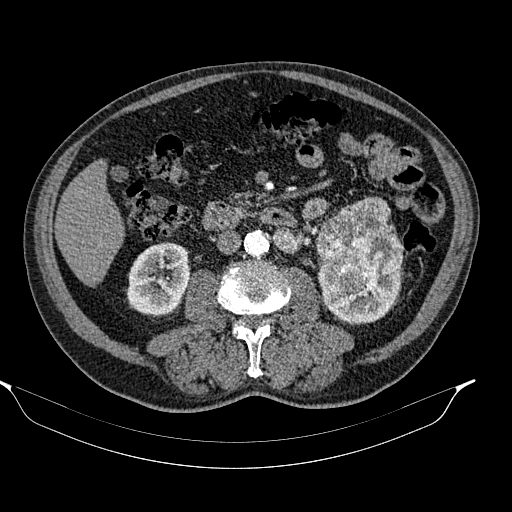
Picture 1: Contrast-enhanced CT (arterial phase), axial slice, soft-tissue window.
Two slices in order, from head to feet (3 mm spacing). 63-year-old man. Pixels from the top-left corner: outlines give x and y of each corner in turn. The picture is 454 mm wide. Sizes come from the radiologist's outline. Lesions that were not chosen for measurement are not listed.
- Tumor in the left kidney: 8.1 cm in long axis; <outline>367 197 377 197 387 206 388 216 385 224 401 248 401 261 398 269 387 276 366 282 332 274 318 254 318 237 325 222 352 203</outline>
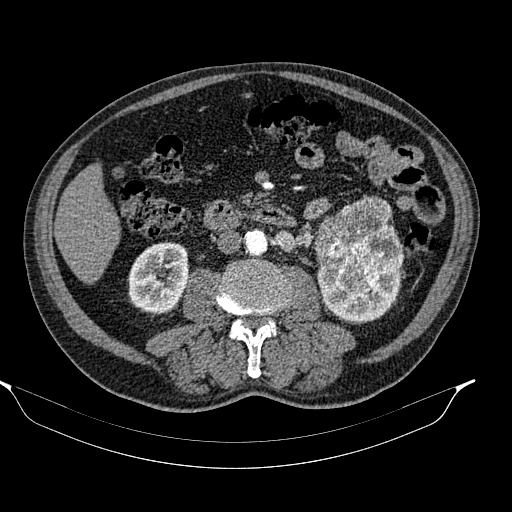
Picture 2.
- Tumor in the left kidney: 8.7 × 7.8 cm; <outline>369 196 379 197 385 200 389 208 390 216 387 223 398 238 402 253 401 265 394 272 364 286 346 286 331 281 324 275 317 257 319 228 324 221 349 204</outline>
The tumor in the left kidney proved to be renal cell carcinoma of the clear cell type.